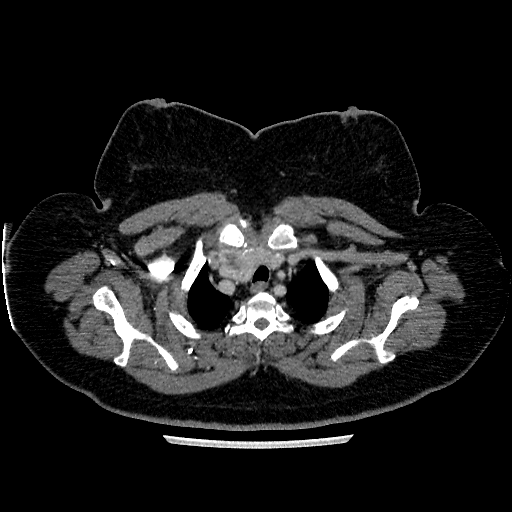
Contrast-enhanced CT (venous phase), axial slice, soft-tissue window (W 360, L 60).
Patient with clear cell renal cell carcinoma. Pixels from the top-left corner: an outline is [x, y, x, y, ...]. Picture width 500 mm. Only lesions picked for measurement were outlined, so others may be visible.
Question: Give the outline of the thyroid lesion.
Answer: Outline [260, 247, 267, 252, 266, 260, 256, 267, 248, 281, 231, 279, 222, 276, 220, 273, 218, 253, 222, 248], 51 mm in long axis, about 90 HU.